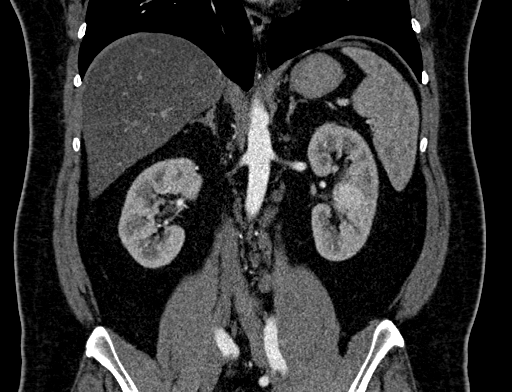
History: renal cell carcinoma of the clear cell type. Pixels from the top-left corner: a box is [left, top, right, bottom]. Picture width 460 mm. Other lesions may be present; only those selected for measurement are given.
FINDINGS: A mass in the left kidney is seen (3.0 cm in long axis, about 150 HU); box [332, 184, 364, 209].
Contrast-enhanced CT, coronal reformat, soft-tissue window (W 400, L 90).